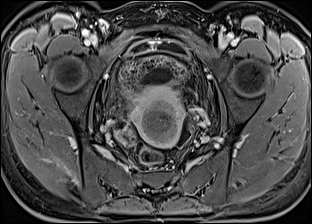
Picture 1: Post-contrast fat-suppressed T1-weighted MRI, oblique axial slice.
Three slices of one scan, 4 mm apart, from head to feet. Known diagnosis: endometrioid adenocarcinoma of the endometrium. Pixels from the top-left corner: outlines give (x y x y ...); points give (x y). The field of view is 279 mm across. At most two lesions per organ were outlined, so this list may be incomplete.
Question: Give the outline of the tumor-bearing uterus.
Answer: Outline (167 87 177 94 183 109 179 138 171 147 158 147 142 139 131 119 142 93 151 88), 56 mm in long axis.
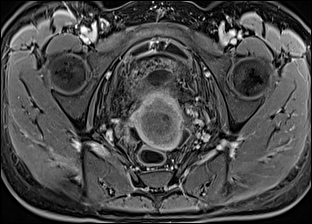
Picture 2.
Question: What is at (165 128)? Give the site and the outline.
Answer: Uterus, 54 × 44 mm; outline (156 92 173 96 183 115 181 139 175 148 169 150 157 149 145 143 134 125 134 114 144 97).
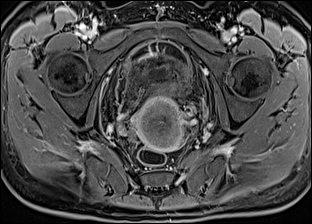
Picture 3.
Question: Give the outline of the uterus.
Answer: Outline (154 96 170 98 182 116 181 143 172 151 159 151 150 147 140 139 136 130 136 121 140 110), 52 × 43 mm.